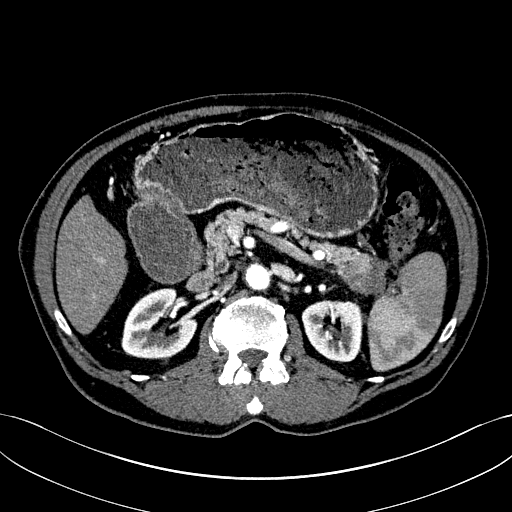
Picture 1: Axial slice of a contrast-enhanced CT (arterial phase), soft-tissue window (W 300, L 70).
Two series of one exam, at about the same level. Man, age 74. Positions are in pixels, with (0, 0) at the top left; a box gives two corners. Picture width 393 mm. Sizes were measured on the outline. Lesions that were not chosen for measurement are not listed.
The picture shows a tumor in the tail of the pancreas, 4.0 cm in long axis, about 50 HU; box x1=347 y1=255 x2=392 y2=294.
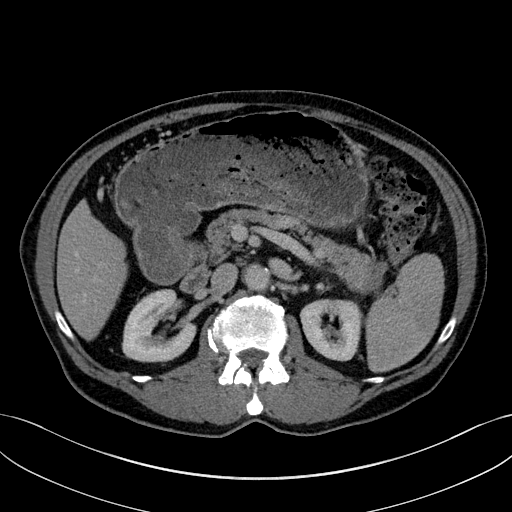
Picture 2: Axial slice of a venous-phase CT, soft-tissue window (W 400, L 90).
A tumor in the tail of the pancreas is seen (4.6 cm in long axis, mean 70 HU); box x1=331 y1=247 x2=386 y2=293.
The tumor in the tail of the pancreas measures 50 HU on picture 1 (arterial phase) and 70 HU on picture 2 (venous phase).
The tumor in the tail of the pancreas proved to be ductal adenocarcinoma of the pancreas.